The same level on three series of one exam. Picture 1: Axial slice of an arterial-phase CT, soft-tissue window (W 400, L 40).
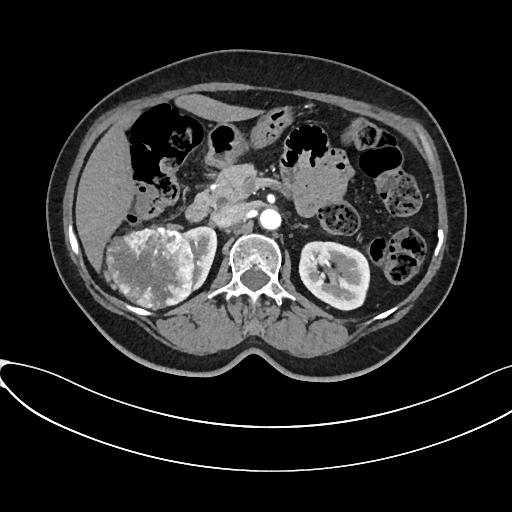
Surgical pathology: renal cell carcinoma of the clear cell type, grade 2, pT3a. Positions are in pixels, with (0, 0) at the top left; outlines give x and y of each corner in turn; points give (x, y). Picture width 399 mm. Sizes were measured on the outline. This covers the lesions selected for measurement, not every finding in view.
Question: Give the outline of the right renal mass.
Answer: <outline>146 229 172 230 179 233 191 247 193 259 190 291 184 300 152 308 140 306 128 298 112 280 107 264 107 248 114 238</outline>, 7.3 cm in long axis, averaging 80 HU.
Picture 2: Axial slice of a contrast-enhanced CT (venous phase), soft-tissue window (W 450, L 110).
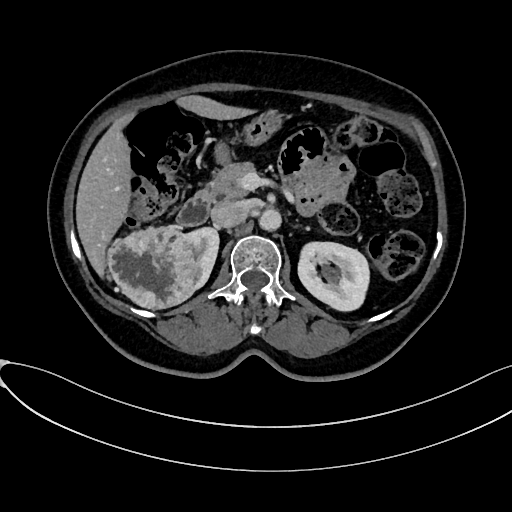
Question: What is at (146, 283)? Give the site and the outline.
Answer: Right renal mass, 7.2 × 6.6 cm, mean 105 HU; <outline>154 229 176 230 185 234 191 245 196 267 192 290 187 299 168 307 155 309 140 306 123 293 116 284 108 264 109 252 116 243 135 233</outline>.
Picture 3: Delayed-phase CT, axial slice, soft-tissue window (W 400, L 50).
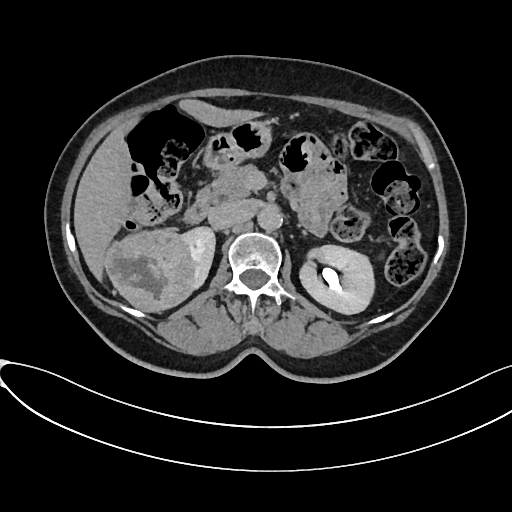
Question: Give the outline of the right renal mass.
Answer: <outline>166 230 180 236 189 246 196 266 192 288 174 305 157 310 142 310 115 289 106 269 106 257 114 244 132 234</outline>, 7.2 × 6.6 cm, mean 75 HU.
Mean attenuation of the right renal mass: 80 HU on picture 1 (arterial phase), 105 HU on picture 2 (venous phase) and 75 HU on picture 3 (delayed phase).